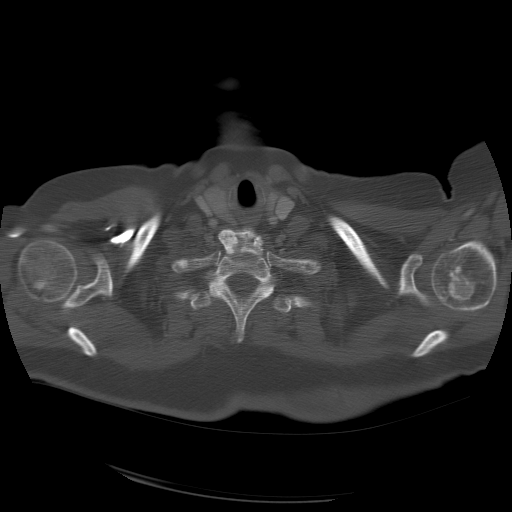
Picture 1: CT, axial slice, bone window (W 1800, L 400), mean of 3 thin slices.
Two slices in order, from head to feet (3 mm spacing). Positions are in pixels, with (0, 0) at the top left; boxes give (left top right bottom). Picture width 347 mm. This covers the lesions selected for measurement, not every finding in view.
Selected for measurement: Lesion in the left humerus: 22 mm in long axis; box (448 270 473 300).
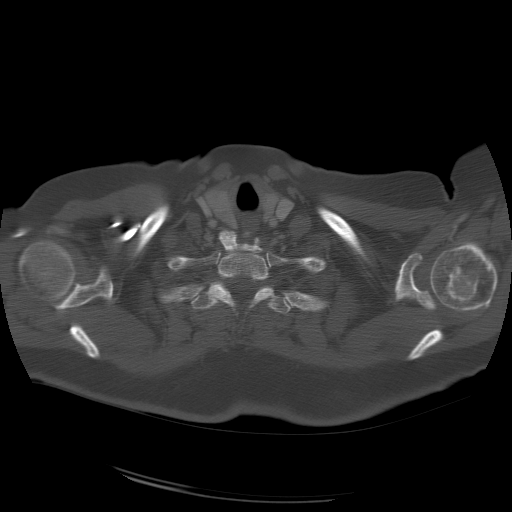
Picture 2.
A lesion in the left humerus is seen (23 × 19 mm); box (448 271 475 300).